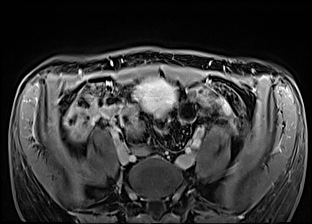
Post-contrast fat-suppressed T1-weighted MRI, oblique axial slice.
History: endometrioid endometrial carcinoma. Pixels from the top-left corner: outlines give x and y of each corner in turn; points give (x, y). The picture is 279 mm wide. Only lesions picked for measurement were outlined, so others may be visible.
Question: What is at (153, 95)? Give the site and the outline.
Answer: Outer part of the uterus, 32 × 31 mm; <outline>154 79 162 79 166 80 173 88 175 93 174 104 164 112 150 112 145 110 142 105 143 88 150 81</outline>.